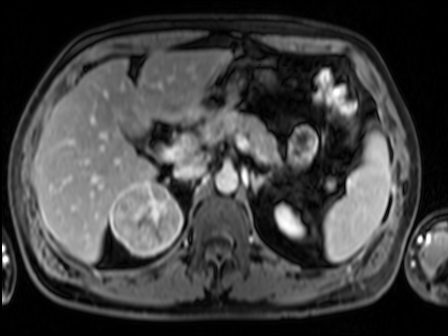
Picture 1: Post-contrast fat-suppressed T1-weighted MRI, axial slice.
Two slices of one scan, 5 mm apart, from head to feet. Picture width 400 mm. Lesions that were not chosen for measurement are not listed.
FINDINGS: The picture shows a tumor in the right kidney, 6.7 cm in long axis.
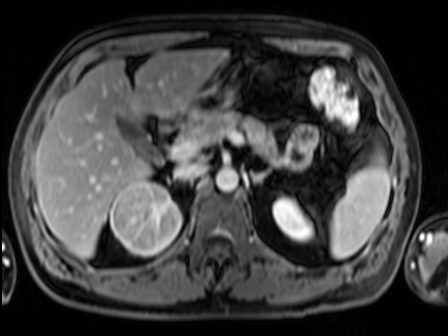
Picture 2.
FINDINGS: The picture shows a tumor in the right kidney, 6.5 × 6.3 cm.
IMPRESSION: The tumor in the right kidney proved to be renal cell carcinoma of the clear cell type.